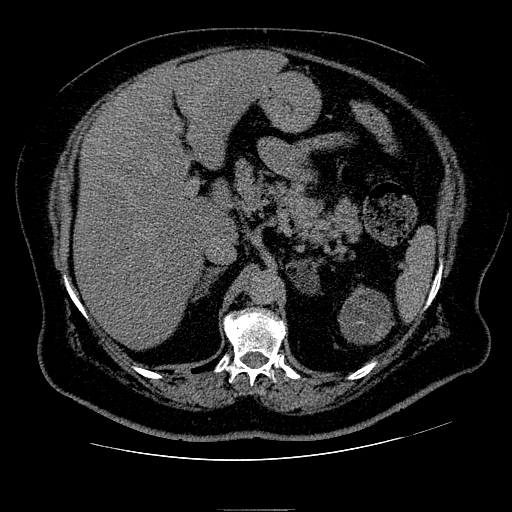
Picture 1: Delayed-phase CT, axial slice, soft-tissue window.
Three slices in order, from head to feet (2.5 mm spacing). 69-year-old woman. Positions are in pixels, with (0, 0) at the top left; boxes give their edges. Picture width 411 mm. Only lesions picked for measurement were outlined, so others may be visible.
Measured lesions:
- Mass in the left adrenal gland: 36 mm in long axis; box (left=284, top=260, right=320, bottom=296)
- Mass in the left kidney: 47 × 43 mm; box (left=339, top=288, right=391, bottom=344)
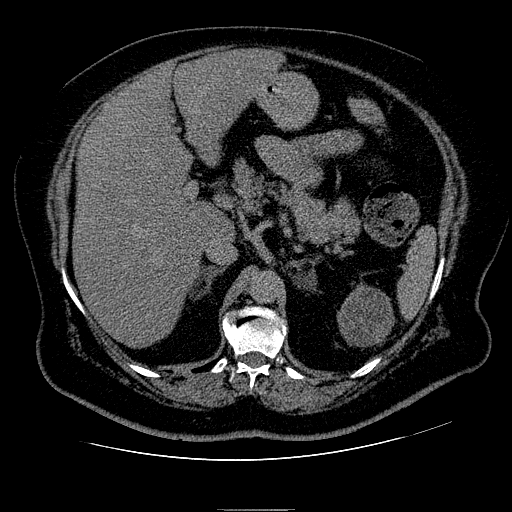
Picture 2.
- Mass in the left adrenal gland: 32 × 26 mm; box (left=284, top=257, right=316, bottom=291)
- Mass in the left kidney: 50 × 45 mm; box (left=337, top=286, right=393, bottom=347)
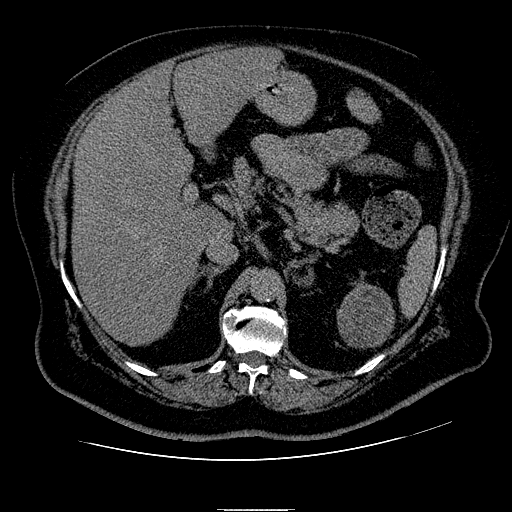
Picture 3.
- Mass in the left adrenal gland: 28 × 22 mm; box (left=286, top=257, right=314, bottom=287)
- Mass in the left kidney: 53 × 46 mm; box (left=337, top=284, right=394, bottom=348)